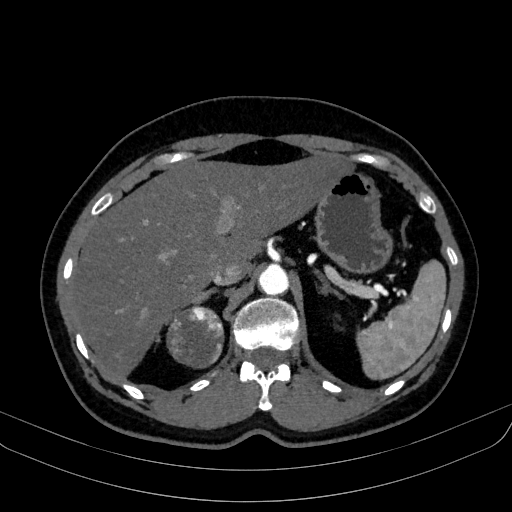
Arterial-phase CT, axial slice, soft-tissue window.
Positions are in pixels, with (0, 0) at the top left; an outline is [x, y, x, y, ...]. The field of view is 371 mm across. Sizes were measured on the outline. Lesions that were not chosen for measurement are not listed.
Measured lesion:
- Right renal mass: 46 mm in long axis; outline [195, 306, 212, 309, 223, 330, 223, 344, 219, 355, 208, 366, 193, 368, 177, 361, 169, 352, 166, 341, 168, 329, 175, 316]
The right renal mass proved to be clear cell renal cell carcinoma.